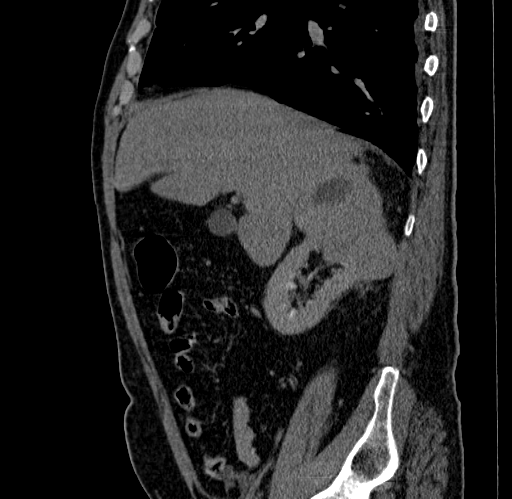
Delayed-phase CT, sagittal reformat, soft-tissue window.
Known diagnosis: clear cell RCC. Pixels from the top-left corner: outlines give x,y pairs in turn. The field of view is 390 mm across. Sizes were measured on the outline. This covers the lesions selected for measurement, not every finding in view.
| Finding | Details | Position |
|---|---|---|
| Tumor in the right kidney | 69 × 54 mm | outline (335,159,352,160,359,164,371,183,378,188,381,208,377,221,364,216,340,217,336,224,315,225,294,214,297,194,294,190,317,163) |
| Mass in the right kidney | 73 × 50 mm | outline (367,218,372,221,370,225,376,226,365,227,392,235,397,260,389,275,377,276,373,279,346,280,339,275,340,273,338,270,345,268,345,266,338,262,327,262,324,258,326,256,322,251,324,250,322,247,324,244,304,241,304,238,308,234,319,231,355,227,334,226,345,225,342,219) |